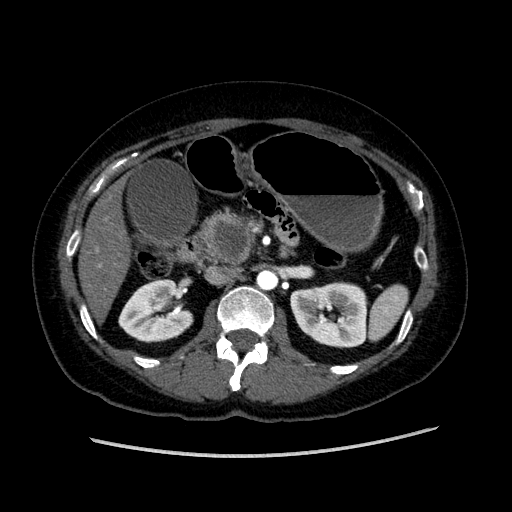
Picture 1: Axial slice of a contrast-enhanced CT, soft-tissue window (W 450, L 110). 373 mm wide.
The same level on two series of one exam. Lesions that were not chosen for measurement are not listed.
- Mass in the head of the pancreas: 2.8 cm in long axis, averaging 40 HU
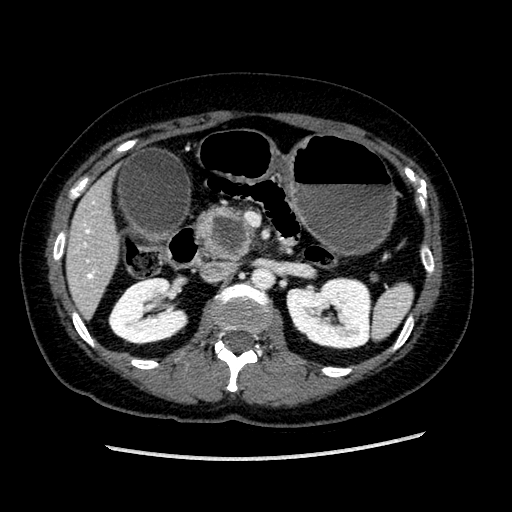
Picture 2: Contrast-enhanced CT (venous phase), axial slice, soft-tissue window (W 400, L 90). 358 mm wide.
- Mass in the head of the pancreas: 3.0 × 2.5 cm, mean 40 HU
Mean attenuation of the mass in the head of the pancreas: 40 HU on picture 1 and 40 HU on picture 2 (venous phase).
The mass in the head of the pancreas proved to be ductal adenocarcinoma of the pancreas.